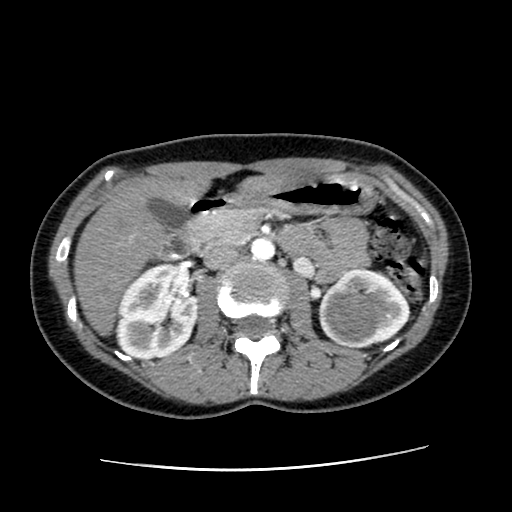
Picture 1: Axial slice of a contrast-enhanced CT, soft-tissue window (W 350, L 50).
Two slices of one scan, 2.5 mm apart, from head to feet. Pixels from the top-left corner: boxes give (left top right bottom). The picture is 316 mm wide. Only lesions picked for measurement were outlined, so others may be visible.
[{"finding": "tumor in the left kidney", "details": "3.7 × 3.1 cm", "box": "(324 289 378 342)"}]
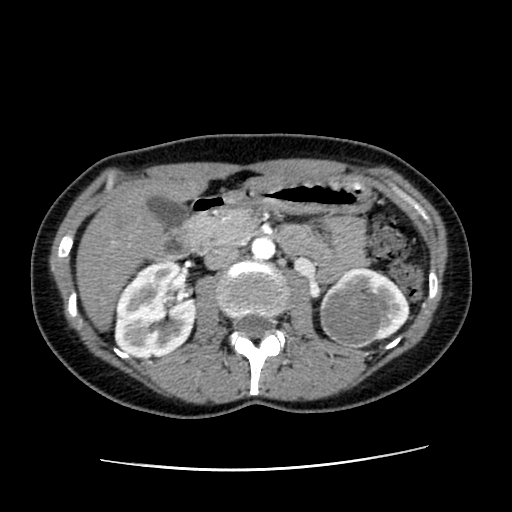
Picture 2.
[{"finding": "tumor in the left kidney", "details": "4.0 cm in long axis", "box": "(320 286 381 345)"}]
Pathology of the tumor in the left kidney: clear cell RCC.